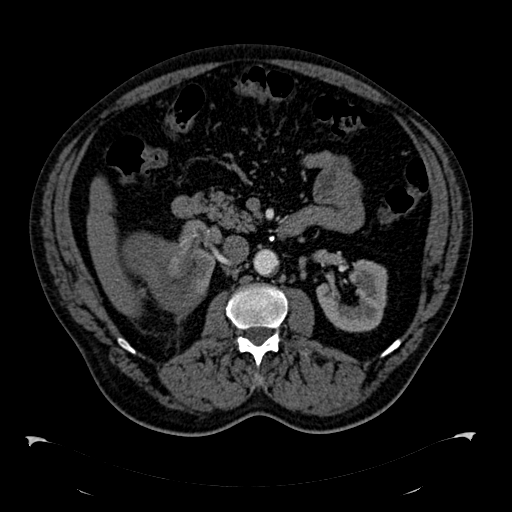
Picture 1: Axial slice of a contrast-enhanced CT, soft-tissue window (W 450, L 110), mean of 3 thin slices.
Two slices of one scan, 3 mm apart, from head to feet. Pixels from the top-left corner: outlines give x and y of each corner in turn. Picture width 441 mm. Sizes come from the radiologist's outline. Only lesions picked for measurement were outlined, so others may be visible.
FINDINGS: A right renal mass is seen (84 × 62 mm); <outline>137 232 147 232 175 244 198 247 208 251 214 264 201 301 185 312 167 311 159 306 142 276 129 270 122 259 126 237</outline>.
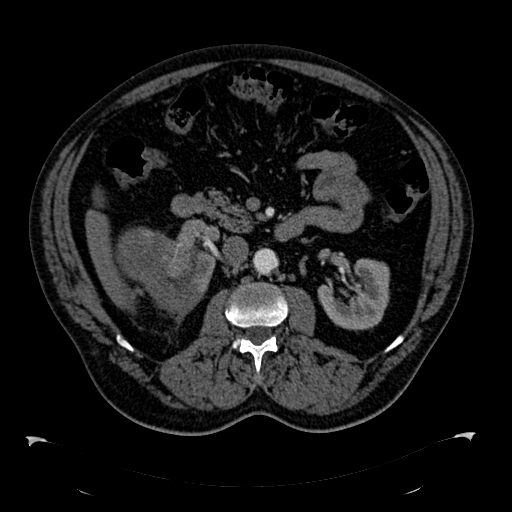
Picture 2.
FINDINGS: The picture shows a right renal mass, 88 × 62 mm; <outline>132 228 145 228 213 256 215 265 206 291 192 309 182 312 163 309 155 302 140 280 124 273 118 264 116 253 118 242 124 232</outline>.
IMPRESSION: The right renal mass proved to be clear cell RCC.